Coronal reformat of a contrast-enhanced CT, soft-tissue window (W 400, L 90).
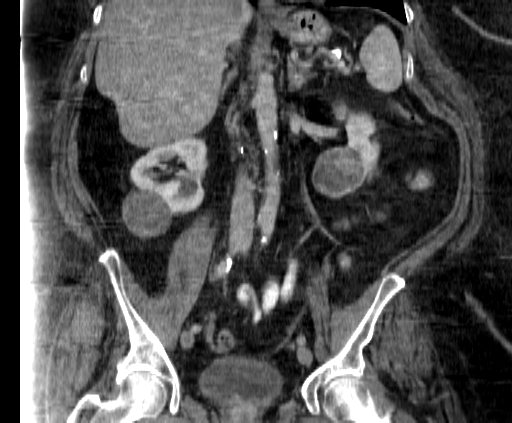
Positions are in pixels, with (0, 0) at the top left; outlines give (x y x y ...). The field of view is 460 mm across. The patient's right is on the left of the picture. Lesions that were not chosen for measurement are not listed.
FINDINGS:
1. Right renal mass: 5.0 × 4.2 cm, averaging 60 HU; outline (130 189 147 189 150 192 156 192 163 198 169 206 171 213 170 222 164 233 158 236 142 238 134 235 129 230 122 216 122 207 125 195).
2. The picture shows a left renal mass, 5.2 cm in long axis, averaging 60 HU; outline (336 145 347 145 359 151 365 167 365 173 358 188 350 194 344 194 340 197 326 197 315 189 312 179 314 164 319 153).
IMPRESSION: The left renal mass proved to be clear cell RCC.